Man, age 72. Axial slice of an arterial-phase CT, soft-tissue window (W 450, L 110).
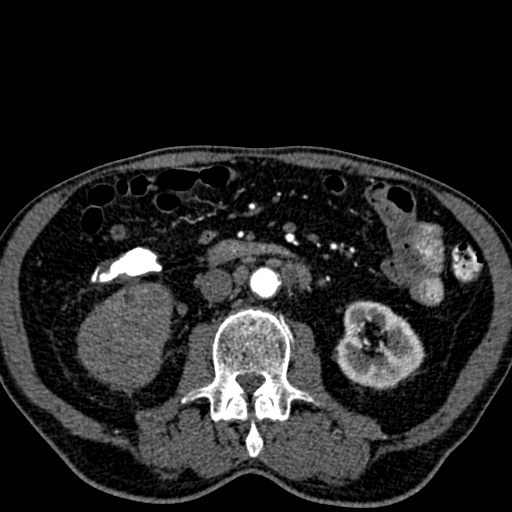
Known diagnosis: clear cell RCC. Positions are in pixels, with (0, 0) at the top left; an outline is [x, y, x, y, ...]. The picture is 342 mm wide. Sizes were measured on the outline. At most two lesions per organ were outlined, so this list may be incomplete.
- Region outlined for the tumor in the right kidney: 7.9 × 6.0 cm, about 60 HU; outline [139, 283, 163, 284, 171, 291, 172, 308, 160, 350, 160, 362, 154, 376, 147, 383, 131, 390, 113, 388, 96, 380, 84, 369, 77, 350, 77, 336, 85, 318, 108, 298]